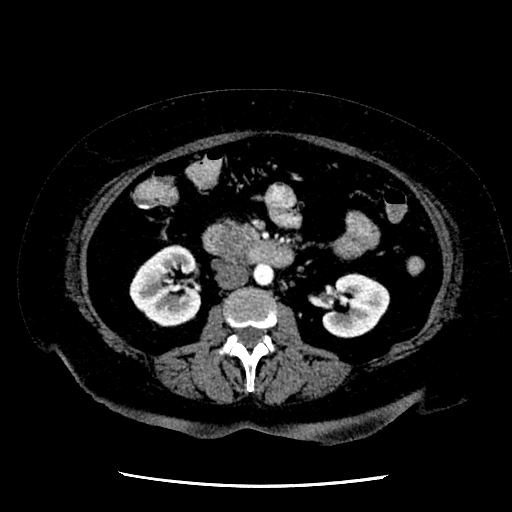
Picture 1: Arterial-phase CT, axial slice, soft-tissue window (W 300, L 70).
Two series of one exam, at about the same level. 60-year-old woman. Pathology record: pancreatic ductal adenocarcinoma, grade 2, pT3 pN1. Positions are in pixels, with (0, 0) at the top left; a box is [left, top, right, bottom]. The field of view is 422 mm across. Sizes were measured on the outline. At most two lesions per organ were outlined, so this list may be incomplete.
Mass in the head of the pancreas: 32 × 27 mm, averaging 65 HU; box [212, 226, 249, 259].
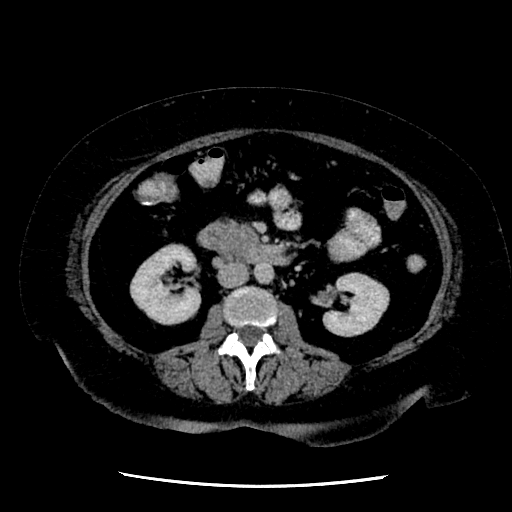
Picture 2: Venous-phase CT, axial slice, soft-tissue window (W 300, L 70).
The picture shows a mass in the head of the pancreas, 34 × 24 mm, mean 65 HU; box [215, 223, 254, 253].
The mass in the head of the pancreas measures 65 HU on picture 1 (arterial phase) and 65 HU on picture 2 (venous phase).